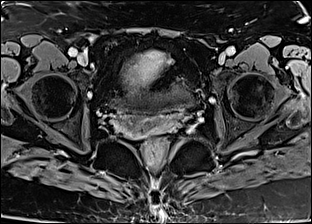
Axial slice of a post-contrast fat-suppressed T1-weighted MRI.
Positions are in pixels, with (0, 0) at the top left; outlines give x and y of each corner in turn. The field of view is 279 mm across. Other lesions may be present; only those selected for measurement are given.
- Edge of the uterus: 5.3 × 3.1 cm; <outline>149 49 161 50 168 53 168 63 157 80 133 97 125 95 120 82 120 69 131 55</outline>